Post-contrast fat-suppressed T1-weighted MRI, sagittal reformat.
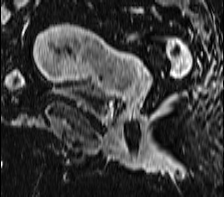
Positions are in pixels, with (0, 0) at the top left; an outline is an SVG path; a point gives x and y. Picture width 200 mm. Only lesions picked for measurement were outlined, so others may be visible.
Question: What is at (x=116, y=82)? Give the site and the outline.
Answer: Tumor-bearing uterus, 115 × 59 mm; outline M56 22H68L90 29L113 48L134 54L140 59L151 77V84L139 114L126 115V106L122 101L106 95L105 92L100 91L90 80L52 82L41 75L42 72L33 58L36 36Z.
Tissue diagnosis of the tumor in the uterus: endometrioid adenocarcinoma of the endometrium.